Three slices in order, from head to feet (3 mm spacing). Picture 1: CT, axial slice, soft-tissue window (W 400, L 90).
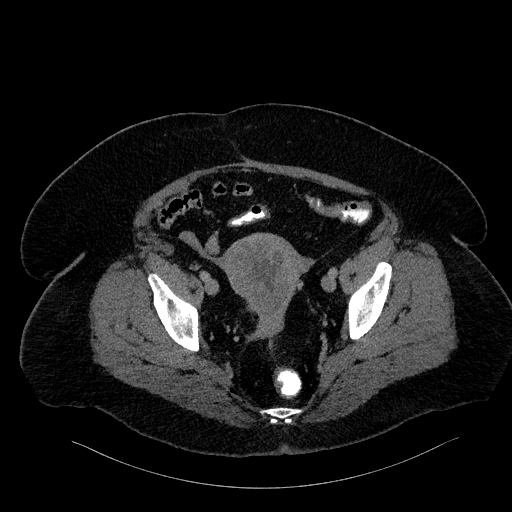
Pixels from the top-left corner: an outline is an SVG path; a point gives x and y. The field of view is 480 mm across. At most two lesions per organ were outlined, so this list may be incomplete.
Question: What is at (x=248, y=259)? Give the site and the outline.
Answer: Tumor-bearing uterus, 10.3 × 7.6 cm; outline M257 233L272 234L283 238L302 255L304 269L285 309L283 330L276 335L249 340L258 326L259 317L232 288L222 261L225 251L242 237Z.
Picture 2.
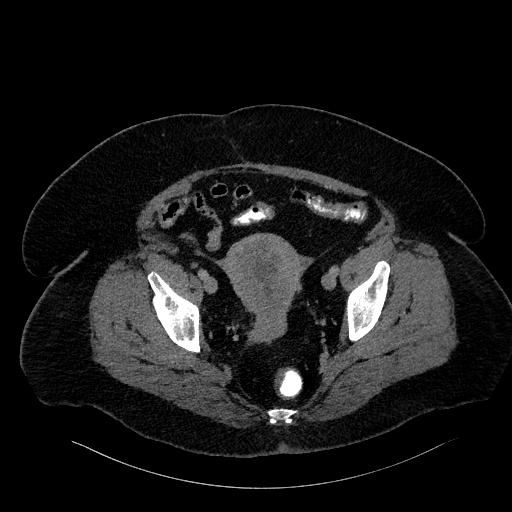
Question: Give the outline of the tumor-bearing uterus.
Answer: Outline M256 233H270L282 238L294 247L302 259L303 269L298 289L292 296L285 314V331L271 340L252 344L248 343L247 336L255 327L257 317L254 311L246 307L239 298L225 271L224 259L228 250L241 239Z, 10.6 cm in long axis.
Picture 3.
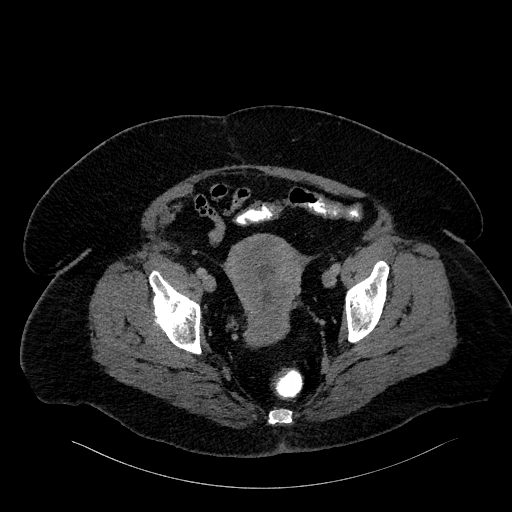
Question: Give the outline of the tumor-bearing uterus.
Answer: Outline M267 234L277 236L297 250L302 259L298 292L289 311L288 331L269 345L252 347L244 340L249 324L247 311L225 268L229 251L235 244L252 235Z, 10.8 × 7.2 cm.
Pathology of the tumor in the uterus: endometrial carcinoma, endometrioid type.